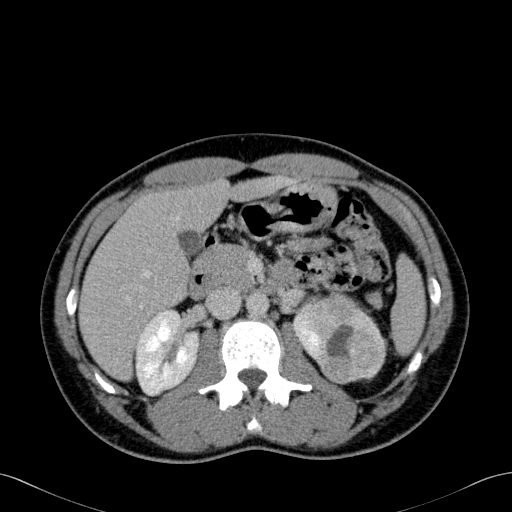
Axial slice of a CT, soft-tissue window.
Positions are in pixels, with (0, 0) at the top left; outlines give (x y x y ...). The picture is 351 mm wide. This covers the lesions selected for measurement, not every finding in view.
- Mass in the left kidney: 67 × 46 mm; outline (343 294 353 300 372 327 380 346 379 362 371 373 340 383 323 374 318 361 317 336 300 323 299 317 303 303 314 296)